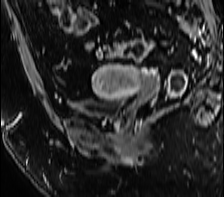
Post-contrast fat-suppressed T1-weighted MRI, sagittal reformat.
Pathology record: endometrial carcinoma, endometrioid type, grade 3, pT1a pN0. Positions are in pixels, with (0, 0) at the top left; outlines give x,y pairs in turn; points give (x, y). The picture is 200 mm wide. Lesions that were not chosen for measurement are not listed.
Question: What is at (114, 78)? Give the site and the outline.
Answer: Uterine tumor, 41 mm in long axis; outline (121,65,135,65,136,68,134,70,136,72,130,77,136,83,134,86,128,89,120,89,113,95,105,95,100,93,100,74,107,69,124,69).